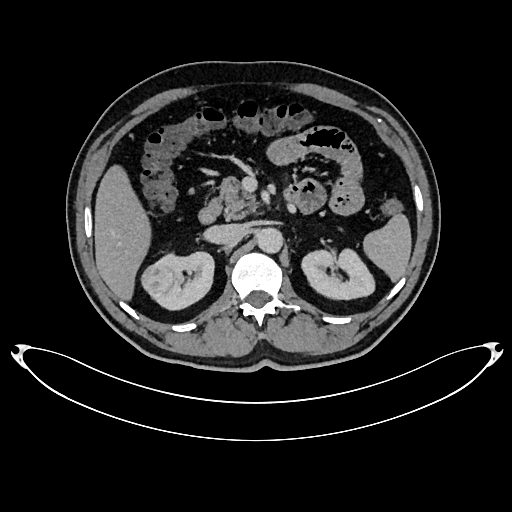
Picture 1: Axial slice of a venous-phase CT, soft-tissue window (W 350, L 50).
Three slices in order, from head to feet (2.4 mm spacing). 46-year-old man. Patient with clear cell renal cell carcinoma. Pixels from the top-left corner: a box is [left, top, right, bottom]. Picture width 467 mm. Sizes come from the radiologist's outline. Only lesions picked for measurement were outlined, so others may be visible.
Selected for measurement:
- Mass in the right kidney: 3.3 × 3.0 cm, about 100 HU; box [141, 265, 175, 296]
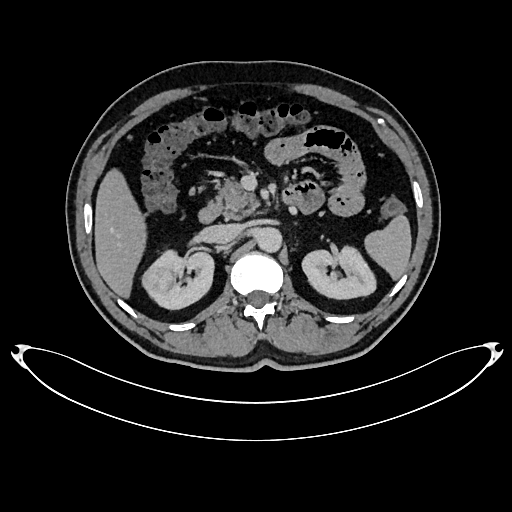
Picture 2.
- Mass in the right kidney: 3.2 cm in long axis, averaging 100 HU; box [142, 266, 175, 295]
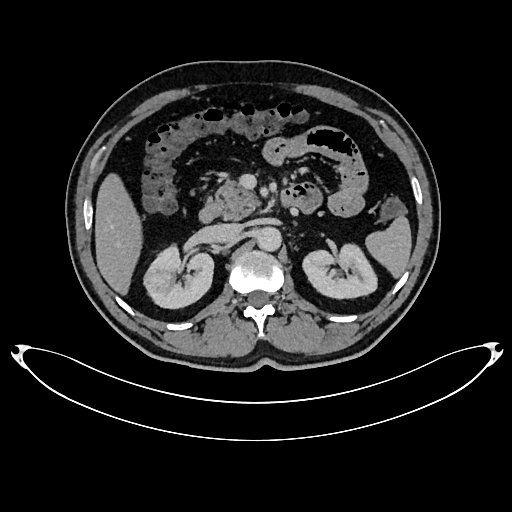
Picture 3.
- Mass in the right kidney: 3.0 × 2.6 cm, mean 95 HU; box [144, 267, 175, 294]